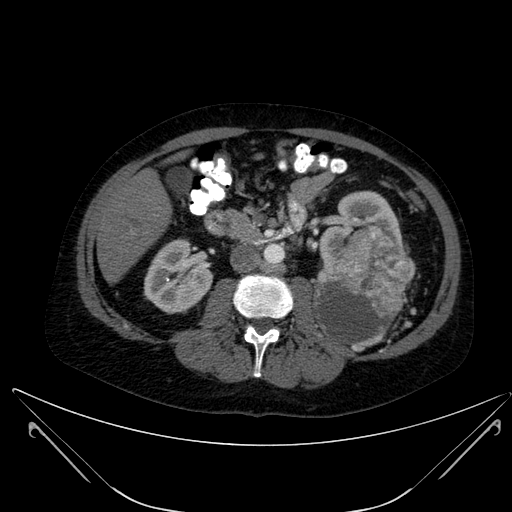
Picture 1: Contrast-enhanced CT, axial slice, soft-tissue window (W 450, L 110), mean of 3 thin slices. 426 mm wide.
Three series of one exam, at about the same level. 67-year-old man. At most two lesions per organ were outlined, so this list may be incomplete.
The picture shows a mass in the left kidney, 101 × 75 mm, averaging 75 HU.
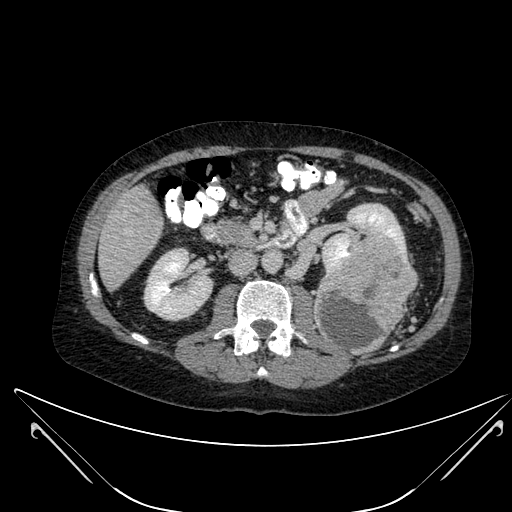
Picture 2: Venous-phase CT, axial slice, soft-tissue window (W 350, L 50). 425 mm wide.
The picture shows a mass in the left kidney, 102 mm in long axis, averaging 70 HU.
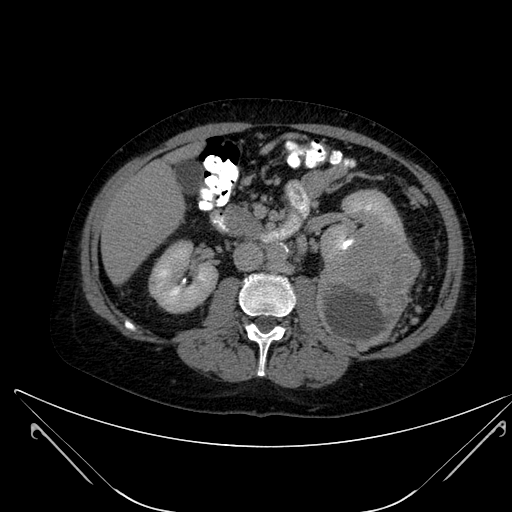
Picture 3: Contrast-enhanced CT (delayed phase), axial slice, soft-tissue window (W 400, L 90), mean of 3 thin slices. 423 mm wide.
A mass in the left kidney is seen (104 × 75 mm, averaging 65 HU).
The mass in the left kidney measures 75 HU on picture 1, 70 HU on picture 2 (venous phase) and 65 HU on picture 3 (delayed phase).
The mass in the left kidney proved to be renal cell carcinoma of the clear cell type.